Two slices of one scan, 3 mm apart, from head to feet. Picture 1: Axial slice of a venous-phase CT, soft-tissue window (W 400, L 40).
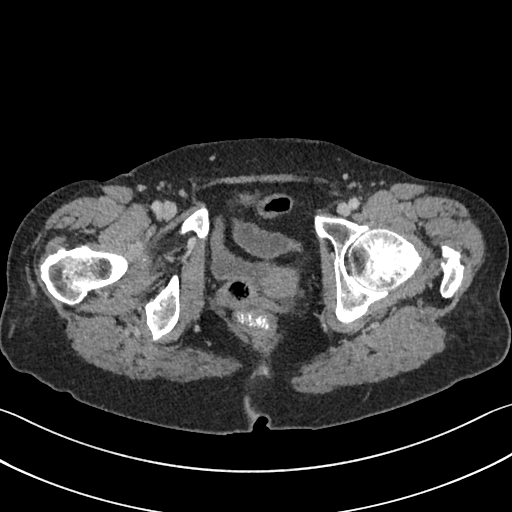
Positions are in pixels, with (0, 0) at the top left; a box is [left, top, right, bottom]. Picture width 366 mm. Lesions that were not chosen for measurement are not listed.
FINDINGS: The edge of the uterus is seen (2.9 × 2.4 cm); box [260, 268, 298, 299].
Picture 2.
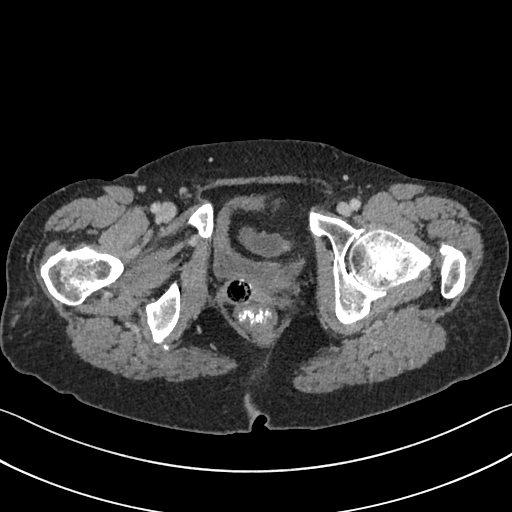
FINDINGS: The picture shows the outer part of the uterus, 1.7 × 1.5 cm; box [269, 271, 289, 291].